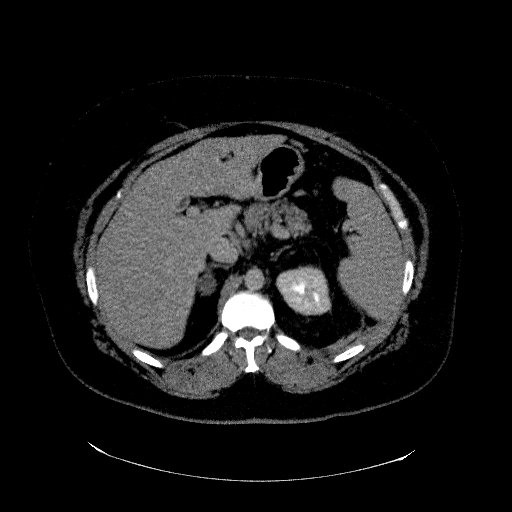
Picture 1: Axial slice of a contrast-enhanced CT, soft-tissue window.
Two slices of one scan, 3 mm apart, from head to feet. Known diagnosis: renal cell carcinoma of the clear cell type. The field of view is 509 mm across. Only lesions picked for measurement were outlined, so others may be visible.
FINDINGS: A right adrenal lesion is seen (23 mm in long axis).
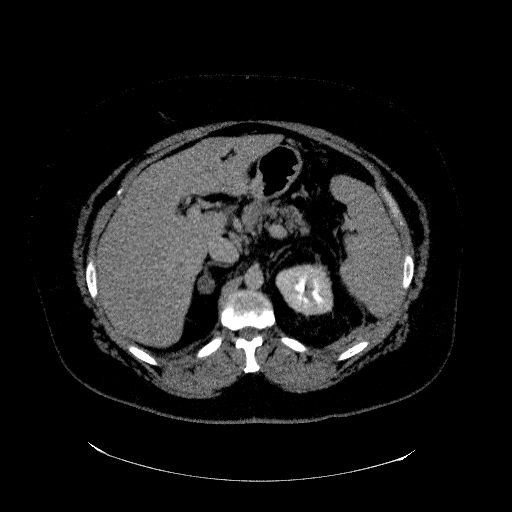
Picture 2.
FINDINGS: The picture shows a right adrenal lesion, 20 × 19 mm.